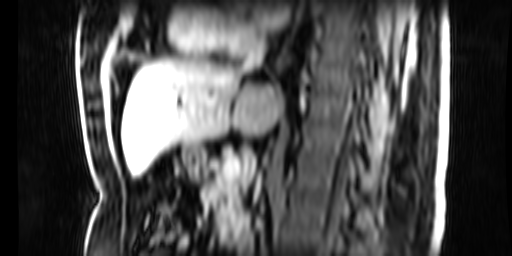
TECHNIQUE: Sagittal reformat of a post-contrast fat-suppressed T1-weighted MRI.
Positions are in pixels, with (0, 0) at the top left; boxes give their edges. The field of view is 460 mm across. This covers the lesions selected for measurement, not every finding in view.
FINDINGS: The picture shows a retroperitoneal lymph node, 45 × 14 mm; box (left=239, top=145, right=256, bottom=194).